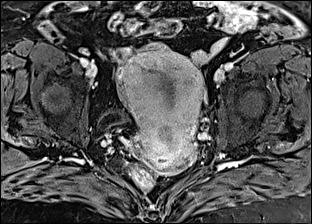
Picture 1: Post-contrast fat-suppressed T1-weighted MRI, axial slice. 279 mm wide.
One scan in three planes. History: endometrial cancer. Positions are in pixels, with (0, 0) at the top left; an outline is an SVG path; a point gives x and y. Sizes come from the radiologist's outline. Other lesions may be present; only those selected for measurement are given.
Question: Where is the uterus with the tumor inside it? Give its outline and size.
Answer: Outline M166 49L185 55L200 70L205 87V96L198 111L194 132L196 160L177 174L162 176L131 153L129 142L136 133L137 123L118 95L116 71L119 65L144 52Z, 114 × 80 mm.
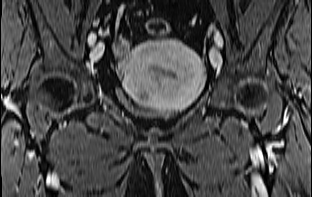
Picture 2: Coronal reformat of a post-contrast fat-suppressed T1-weighted MRI. 279 mm wide.
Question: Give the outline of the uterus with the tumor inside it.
Answer: Outline M154 38H176L193 49L200 58L206 79L196 100L181 111H152L132 100L123 90L116 72L118 65L127 59L136 45Z, 81 mm in long axis.
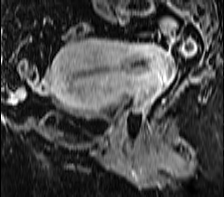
Picture 3: Post-contrast fat-suppressed T1-weighted MRI, sagittal reformat. 200 mm wide.
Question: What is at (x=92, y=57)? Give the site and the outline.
Answer: Uterus with the tumor inside it, 113 × 66 mm; outline M83 38H111L133 45H157L170 54L175 71L171 84L150 103L146 109H133L131 106L133 99L125 97L102 111H69L64 109L51 89L49 73L53 60L62 47L72 40Z.
Over the whole scan the uterus with the tumor inside it measures 114 × 80 mm across and 66 mm from top to bottom, about 290 mL.